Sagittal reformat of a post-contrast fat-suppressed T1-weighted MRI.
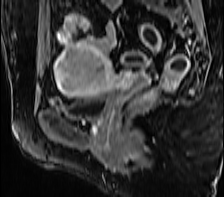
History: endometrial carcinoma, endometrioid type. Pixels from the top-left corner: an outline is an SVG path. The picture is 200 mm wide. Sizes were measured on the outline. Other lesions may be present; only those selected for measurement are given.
- Tumor-bearing uterus: 59 × 52 mm; outline M86 40L98 47L110 60L113 75L118 77L113 88L87 97L64 95L56 84L54 66L65 45Z